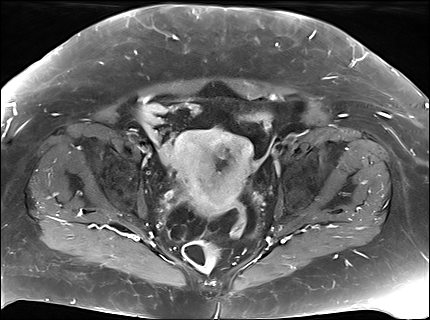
Axial slice of a post-contrast fat-suppressed T1-weighted MRI.
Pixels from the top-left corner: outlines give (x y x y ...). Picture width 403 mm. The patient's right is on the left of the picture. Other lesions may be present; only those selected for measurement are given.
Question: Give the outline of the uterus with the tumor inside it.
Answer: Outline (217 127 249 140 252 146 253 168 236 202 213 207 195 198 174 161 175 143 182 133), 8.2 cm in long axis.
Tissue diagnosis of the tumor in the uterus: endometrioid endometrial carcinoma.